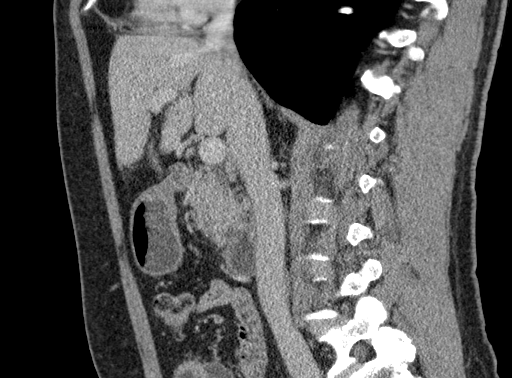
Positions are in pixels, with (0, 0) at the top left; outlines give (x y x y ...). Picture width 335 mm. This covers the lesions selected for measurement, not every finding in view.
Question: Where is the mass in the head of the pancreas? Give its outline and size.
Answer: Outline (194 171 224 177 223 181 245 208 243 211 248 216 241 219 246 221 247 226 229 231 225 241 215 243 203 236 204 231 194 226 197 223 193 215 196 214 186 197 196 189 191 181), 50 × 35 mm, mean 70 HU.
The mass in the head of the pancreas proved to be pancreatic ductal adenocarcinoma.
Sagittal reformat of a venous-phase CT, soft-tissue window (W 400, L 40).